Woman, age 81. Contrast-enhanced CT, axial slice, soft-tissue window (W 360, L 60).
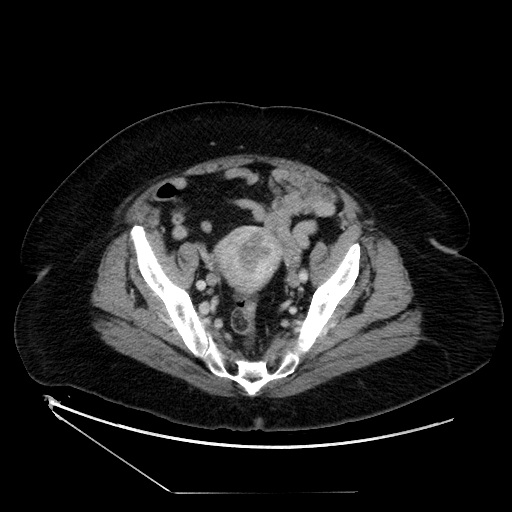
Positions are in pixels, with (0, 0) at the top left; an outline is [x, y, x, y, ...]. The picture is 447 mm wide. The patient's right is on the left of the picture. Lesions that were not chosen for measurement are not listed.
The picture shows the tumor-bearing uterus, 5.9 × 5.7 cm; outline [246, 226, 266, 229, 275, 237, 280, 248, 280, 259, 274, 273, 262, 286, 252, 291, 238, 289, 226, 281, 214, 256, 215, 248, 223, 237, 234, 229].